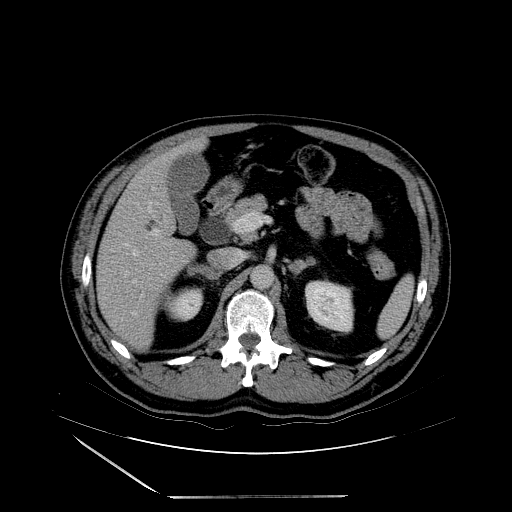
Contrast-enhanced CT, axial slice, soft-tissue window.
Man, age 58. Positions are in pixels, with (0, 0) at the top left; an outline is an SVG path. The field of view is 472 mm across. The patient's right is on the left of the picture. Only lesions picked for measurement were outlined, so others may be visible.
The picture shows the adrenal gland, 3.1 cm in long axis; outline M206 264L215 268L218 273V277L216 278H206L201 275L189 276L186 272V269L189 267Z.